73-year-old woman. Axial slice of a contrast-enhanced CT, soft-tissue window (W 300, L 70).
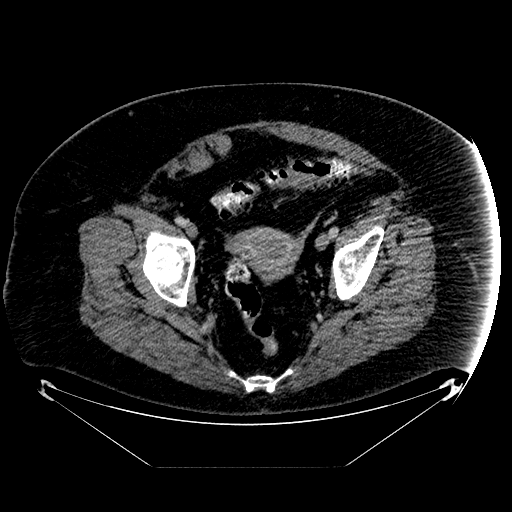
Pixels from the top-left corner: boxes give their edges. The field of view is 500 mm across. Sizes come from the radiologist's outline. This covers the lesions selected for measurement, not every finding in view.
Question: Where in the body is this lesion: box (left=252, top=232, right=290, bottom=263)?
Answer: Tumor in the uterus, 4.0 × 3.0 cm, about 65 HU.
Tissue diagnosis of the tumor in the uterus: endometrioid adenocarcinoma of the endometrium.